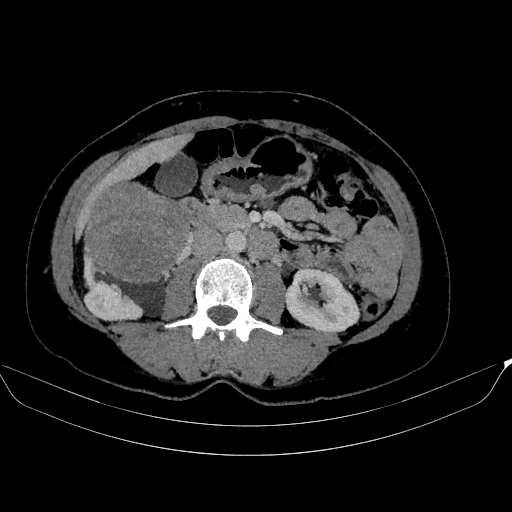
Axial slice of a venous-phase CT, soft-tissue window (W 300, L 70).
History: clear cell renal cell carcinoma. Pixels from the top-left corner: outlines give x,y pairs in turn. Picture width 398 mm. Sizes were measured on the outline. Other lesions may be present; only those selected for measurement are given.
Selected for measurement:
- Tumor in the right kidney: 8.3 × 8.0 cm; outline (112,184,140,184,178,203,187,215,189,232,185,245,174,263,156,279,140,282,117,277,99,265,86,247,85,232,90,210,96,196)